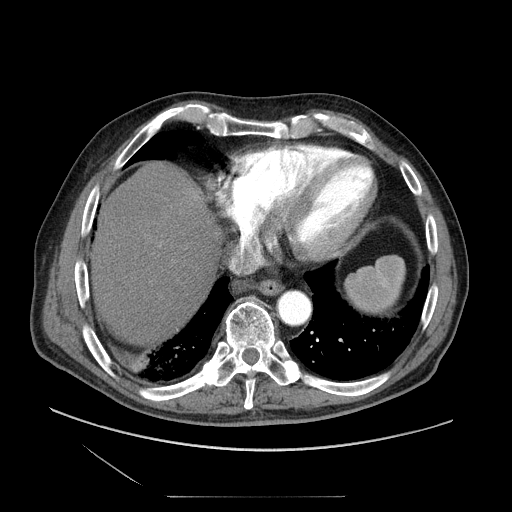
Axial slice of an arterial-phase CT, soft-tissue window (W 400, L 50).
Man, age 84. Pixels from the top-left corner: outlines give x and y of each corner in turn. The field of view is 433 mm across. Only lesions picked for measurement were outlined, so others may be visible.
- Mediastinal lymph node: 1.1 cm in short axis, about 5 HU; <outline>251 279 255 282 254 288 243 292 233 293 231 290 231 283 233 281</outline>